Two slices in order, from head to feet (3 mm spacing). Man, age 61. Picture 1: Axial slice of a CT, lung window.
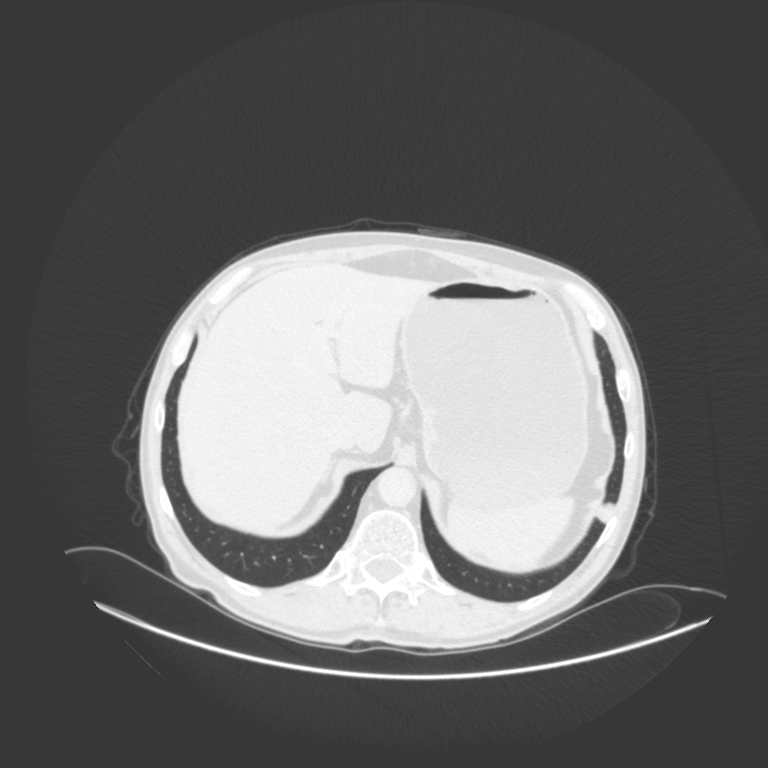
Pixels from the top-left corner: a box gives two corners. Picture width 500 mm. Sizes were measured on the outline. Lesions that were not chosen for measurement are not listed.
Left pulmonary lesion: 1.4 cm in long axis; box x1=597 y1=503 x2=616 y2=523.
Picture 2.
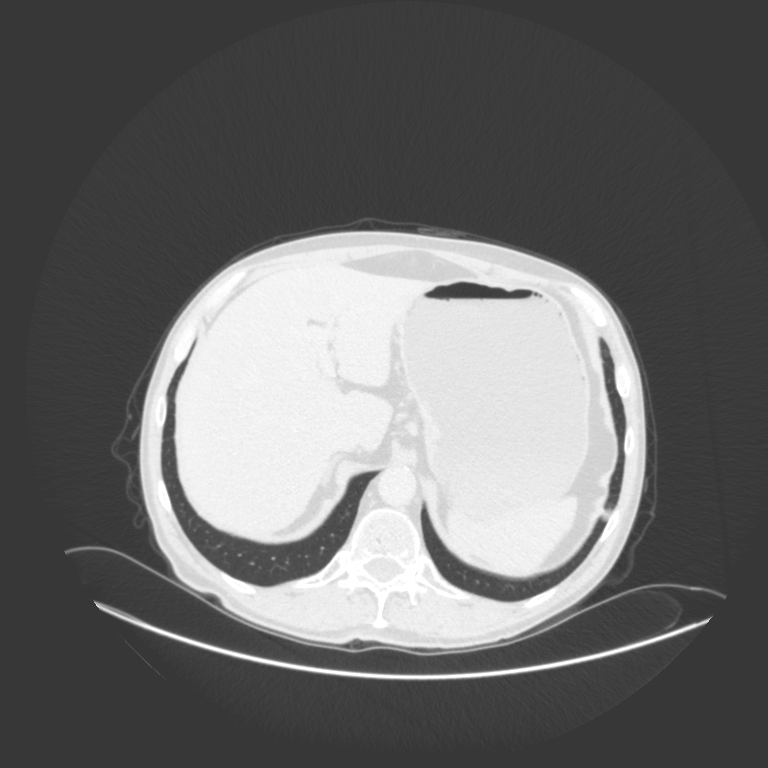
Outer part of the left pulmonary lesion: 0.8 × 0.6 cm; box x1=602 y1=509 x2=612 y2=520.